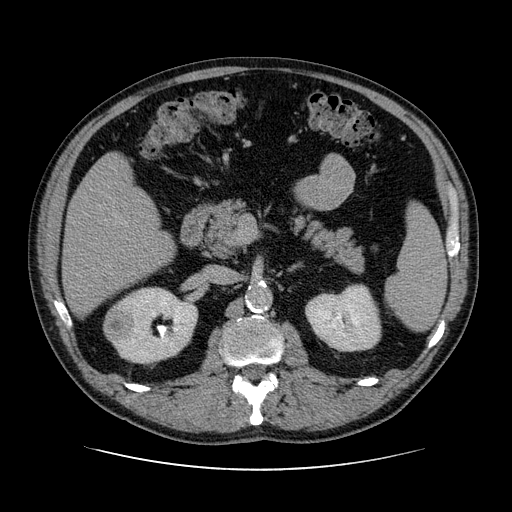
Delayed-phase CT, axial slice, soft-tissue window (W 350, L 50).
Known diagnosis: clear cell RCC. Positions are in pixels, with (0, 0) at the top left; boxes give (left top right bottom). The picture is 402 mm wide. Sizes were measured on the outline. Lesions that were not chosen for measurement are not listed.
Tumor in the right kidney: 2.8 × 2.7 cm, averaging 70 HU; box (103 308 136 342).